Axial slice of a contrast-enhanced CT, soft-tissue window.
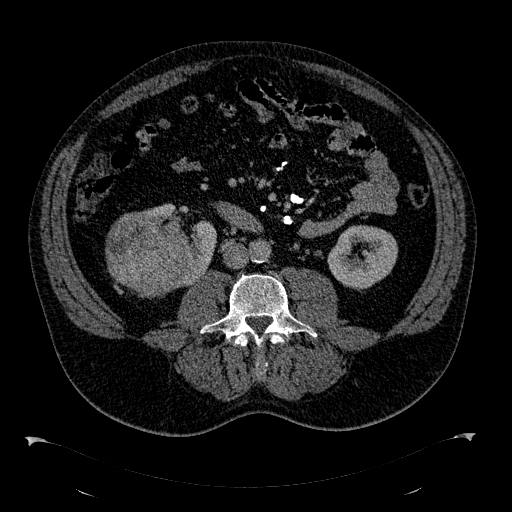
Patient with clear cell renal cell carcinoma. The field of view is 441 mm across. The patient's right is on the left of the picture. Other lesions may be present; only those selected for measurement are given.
FINDINGS: Tumor in the right kidney: 8.5 cm in long axis.